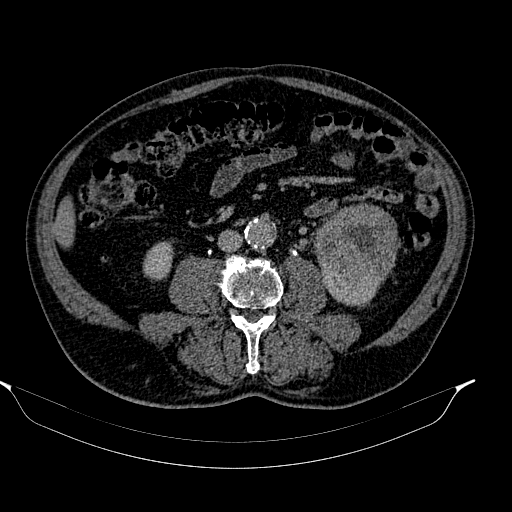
Axial slice of a contrast-enhanced CT, soft-tissue window.
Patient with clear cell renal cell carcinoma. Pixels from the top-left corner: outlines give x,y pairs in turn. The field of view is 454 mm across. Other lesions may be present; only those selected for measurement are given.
A mass in the left kidney is seen (7.7 cm in long axis); outline (359,204,375,204,392,216,397,226,398,247,394,265,383,275,348,279,318,258,315,250,316,235,328,217,340,210).